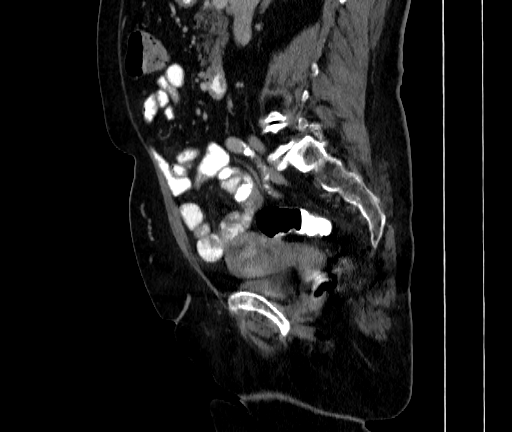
Sagittal reformat of a contrast-enhanced CT (venous phase), soft-tissue window (W 400, L 90).
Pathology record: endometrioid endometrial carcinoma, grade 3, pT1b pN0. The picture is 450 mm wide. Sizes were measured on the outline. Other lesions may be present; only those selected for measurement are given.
- Uterus (wall and tumor together): 8.5 × 4.0 cm, averaging 50 HU